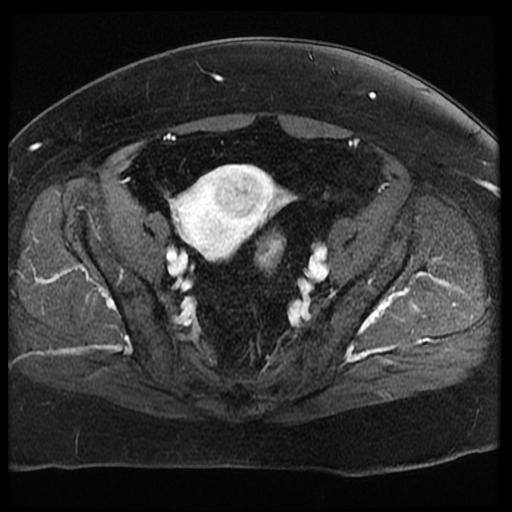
Picture 1: Axial slice of a post-contrast fat-suppressed T1-weighted MRI.
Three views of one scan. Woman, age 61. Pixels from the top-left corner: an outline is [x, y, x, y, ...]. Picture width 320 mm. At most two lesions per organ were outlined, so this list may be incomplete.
An endometrial mass is seen (3.6 × 3.4 cm); outline [231, 169, 250, 170, 263, 179, 265, 186, 266, 196, 259, 213, 242, 222, 228, 221, 222, 218, 214, 209, 209, 198, 210, 186, 214, 179, 224, 171].
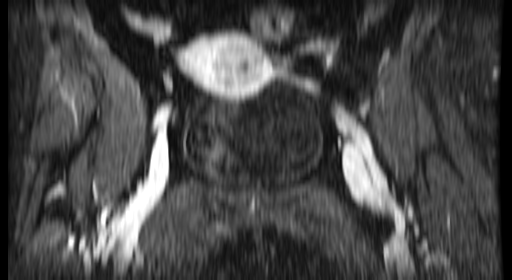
Picture 2: Post-contrast fat-suppressed T1-weighted MRI, coronal reformat.
The picture shows an endometrial mass, 3.9 cm in long axis; outline [222, 41, 254, 41, 265, 56, 264, 79, 252, 91, 218, 91, 208, 80, 213, 53].
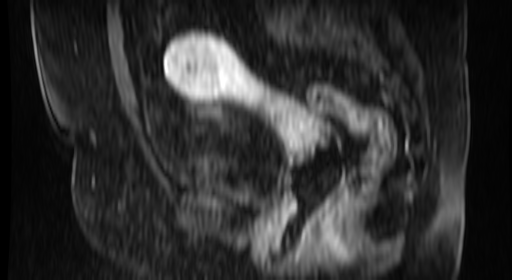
Picture 3: Sagittal reformat of a post-contrast fat-suppressed T1-weighted MRI.
Endometrial mass: 4.5 × 3.2 cm; outline [177, 41, 208, 41, 212, 50, 218, 56, 225, 94, 198, 95, 186, 91, 172, 80, 169, 73, 171, 67, 167, 64, 170, 61, 169, 53].
Over the whole scan the endometrial mass measures 3.6 × 3.4 × 3.5 cm (long axis, short axis, height), about 24 mL.
The endometrial mass proved to be endometrioid adenocarcinoma of the endometrium.